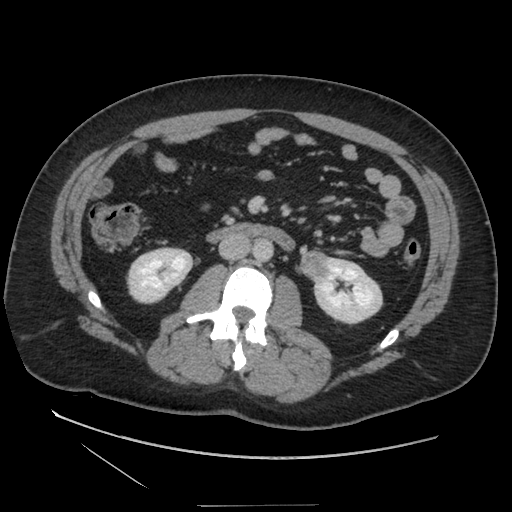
Picture 1: Axial slice of a contrast-enhanced CT, soft-tissue window (W 400, L 40).
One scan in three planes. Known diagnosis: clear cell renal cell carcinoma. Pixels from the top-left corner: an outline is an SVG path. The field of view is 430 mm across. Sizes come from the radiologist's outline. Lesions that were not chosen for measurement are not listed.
FINDINGS: A mass in the left kidney is seen (27 × 23 mm, averaging 70 HU); outline M311 251L325 254L328 261V274L320 280H312L303 273L300 263L303 255Z.
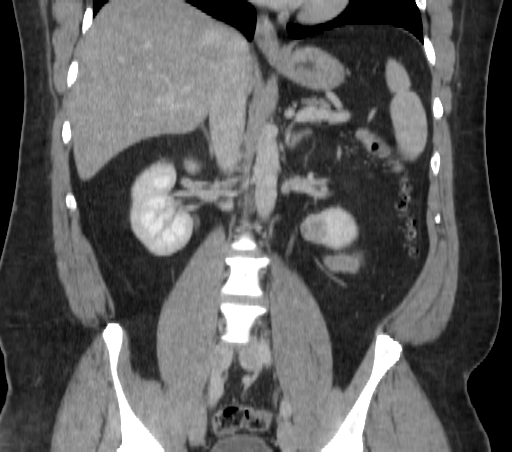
Picture 2: Coronal reformat of a contrast-enhanced CT, soft-tissue window (W 400, L 40).
FINDINGS: The picture shows a mass in the left kidney, 26 × 24 mm, mean 70 HU; outline M309 214H317L323 217L328 224L325 236L319 243H314L311 240H306L301 233L300 226Z.
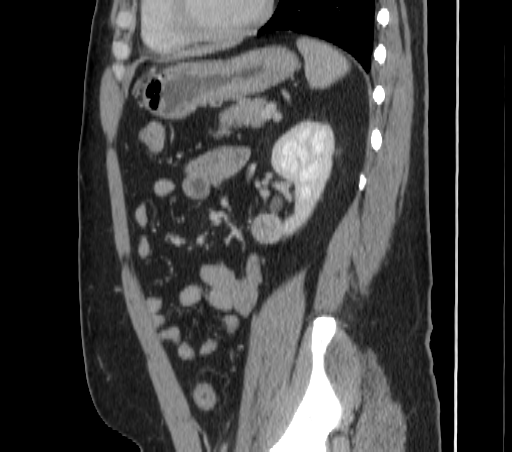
Picture 3: Contrast-enhanced CT, sagittal reformat, soft-tissue window (W 400, L 40).
FINDINGS: The picture shows a mass in the left kidney, 26 × 24 mm, mean 75 HU; outline M260 214H268L271 217H277L279 221L280 227L279 234L266 243H261L253 237L251 228L255 218Z.
In three dimensions the mass in the left kidney is 27 × 23 × 25 mm (long axis, short axis, height), with a volume near 7.2 mL. Its size fits the recorded stage, pT1a.